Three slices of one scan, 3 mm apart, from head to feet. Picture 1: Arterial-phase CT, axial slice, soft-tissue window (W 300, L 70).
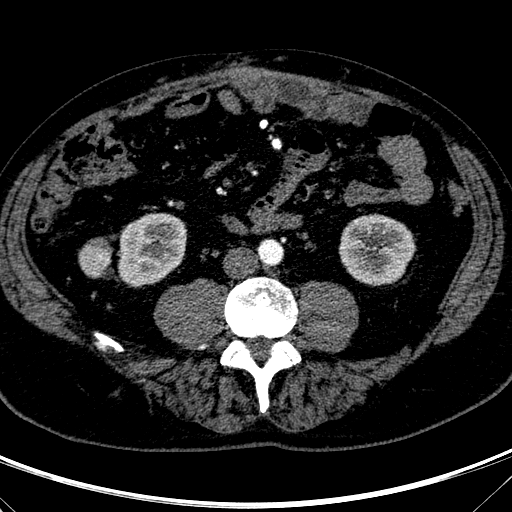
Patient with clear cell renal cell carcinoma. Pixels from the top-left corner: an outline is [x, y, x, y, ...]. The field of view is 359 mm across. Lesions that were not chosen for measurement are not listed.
A mass in the right kidney is seen (31 × 23 mm, averaging 100 HU); outline [103, 237, 107, 239, 112, 249, 111, 259, 107, 268, 101, 276, 90, 278, 84, 274, 81, 269, 78, 255, 85, 242, 93, 238].
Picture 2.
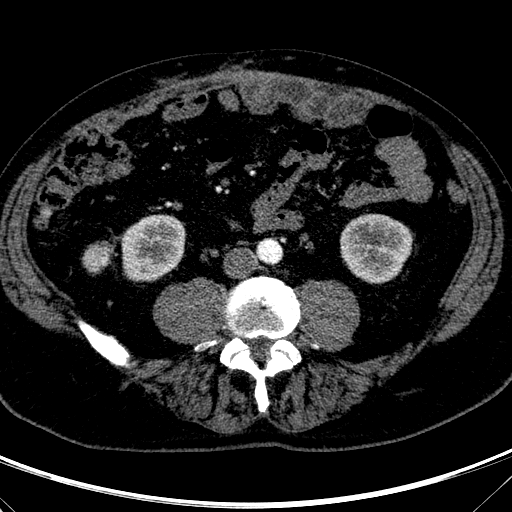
The picture shows a mass in the right kidney, 25 × 20 mm, about 100 HU; outline [95, 241, 105, 242, 109, 245, 111, 251, 108, 264, 97, 273, 91, 273, 86, 271, 82, 262, 82, 254, 86, 246].
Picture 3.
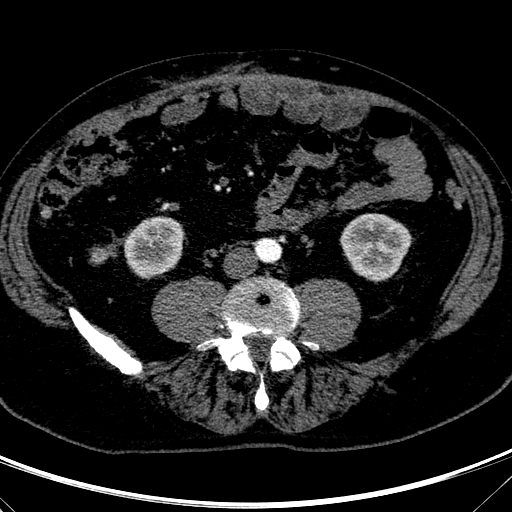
Outer part of the mass in the right kidney: 16 × 13 mm; outline [95, 246, 104, 247, 108, 251, 105, 261, 97, 265, 88, 263, 88, 256, 90, 249].